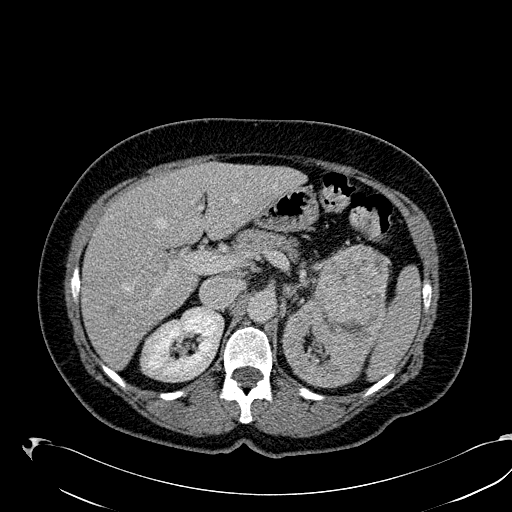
Picture 1: CT, axial slice, soft-tissue window.
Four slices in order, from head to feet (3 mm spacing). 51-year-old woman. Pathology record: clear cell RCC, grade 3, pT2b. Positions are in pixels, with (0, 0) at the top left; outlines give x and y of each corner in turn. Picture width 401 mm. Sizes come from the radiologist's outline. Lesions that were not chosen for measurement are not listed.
A left renal mass is seen (8.0 cm in long axis); <outline>365 246 375 249 386 259 388 274 385 314 372 342 360 346 348 346 329 339 324 329 317 299 318 281 324 266 336 252 349 247</outline>.
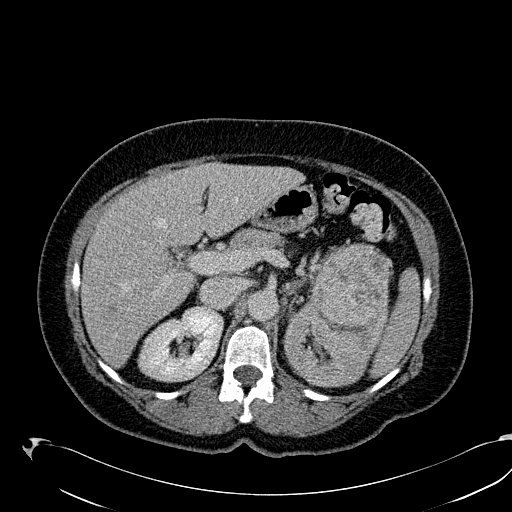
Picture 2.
A left renal mass is seen (8.6 × 5.9 cm); <outline>354 244 367 245 377 250 388 267 385 323 376 346 369 352 342 350 326 343 318 327 314 303 315 282 326 259 334 251</outline>.
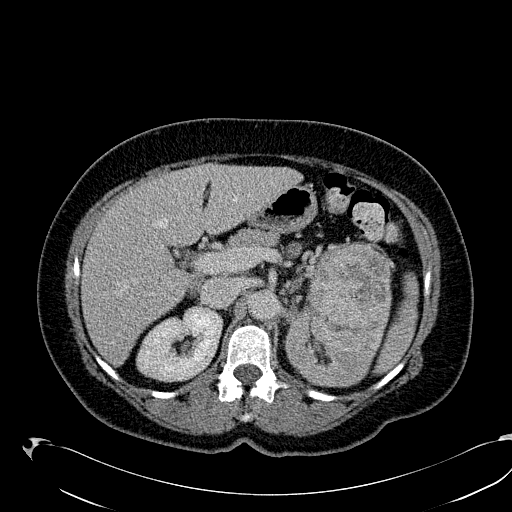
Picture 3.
The picture shows a left renal mass, 9.1 × 6.6 cm; <outline>355 243 367 246 382 255 388 263 388 315 380 346 373 355 345 352 328 346 312 334 310 328 309 293 322 257 338 245</outline>.
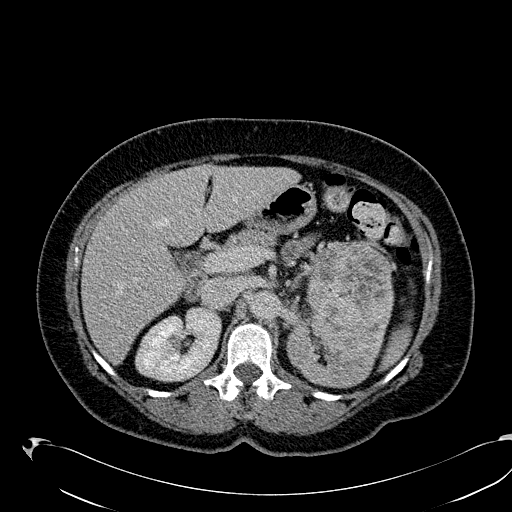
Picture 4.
The picture shows a left renal mass, 9.6 × 6.9 cm; <outline>352 242 368 245 380 251 389 264 392 308 380 349 372 358 341 358 317 338 312 329 307 293 318 257 328 244</outline>.